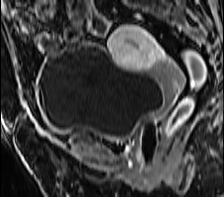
Post-contrast fat-suppressed T1-weighted MRI, sagittal reformat.
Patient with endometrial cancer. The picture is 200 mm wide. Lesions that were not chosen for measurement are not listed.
- Uterus with the tumor inside it: 51 × 42 mm